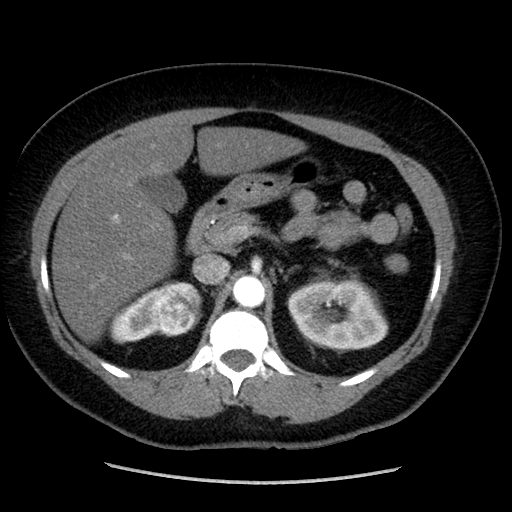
Picture 1: Contrast-enhanced CT, axial slice, soft-tissue window (W 360, L 60).
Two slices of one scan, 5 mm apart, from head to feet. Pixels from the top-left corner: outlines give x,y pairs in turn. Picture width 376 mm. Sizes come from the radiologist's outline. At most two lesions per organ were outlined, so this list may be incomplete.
FINDINGS: A mass in the right kidney is seen (44 × 37 mm, about 120 HU); outline (183,280,191,282,201,294,200,318,194,330,188,334,179,337,166,336,158,329,154,317,155,296,169,282).
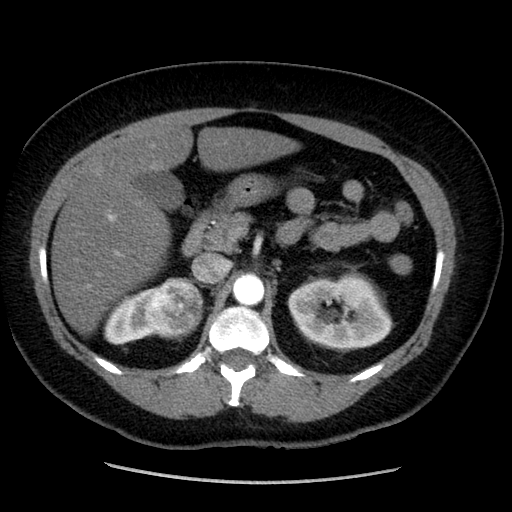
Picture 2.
FINDINGS: Mass in the right kidney: 48 × 42 mm, averaging 105 HU; outline (172,277,190,281,202,299,200,321,189,336,180,340,169,340,157,335,147,316,151,293).